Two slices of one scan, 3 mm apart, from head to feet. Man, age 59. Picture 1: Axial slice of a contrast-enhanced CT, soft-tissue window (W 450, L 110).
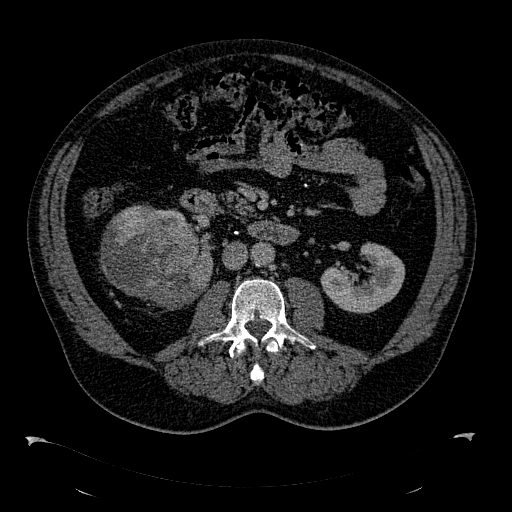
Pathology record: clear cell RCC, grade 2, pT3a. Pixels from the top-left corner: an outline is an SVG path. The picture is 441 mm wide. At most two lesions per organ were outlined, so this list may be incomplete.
- Tumor in the right kidney: 101 mm in long axis, averaging 55 HU; outline M142 206L185 222L208 250L212 260L208 282L201 294L187 304L169 307L128 294L112 285L103 272L101 246L105 230L116 213L127 207Z
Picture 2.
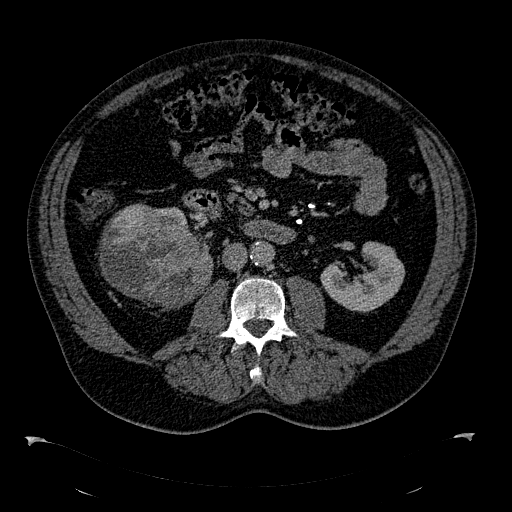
- Tumor in the right kidney: 102 × 80 mm, averaging 55 HU; outline M143 205L185 221L201 248L209 252L213 260L208 283L195 298L178 308H168L130 296L113 288L105 279L101 269L99 244L108 221L122 208Z